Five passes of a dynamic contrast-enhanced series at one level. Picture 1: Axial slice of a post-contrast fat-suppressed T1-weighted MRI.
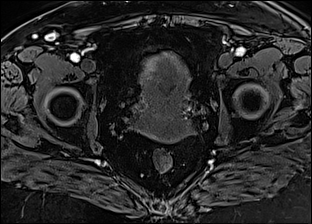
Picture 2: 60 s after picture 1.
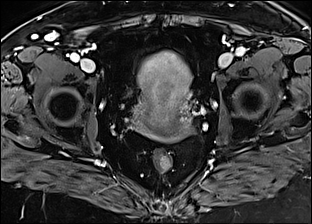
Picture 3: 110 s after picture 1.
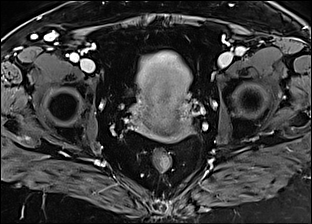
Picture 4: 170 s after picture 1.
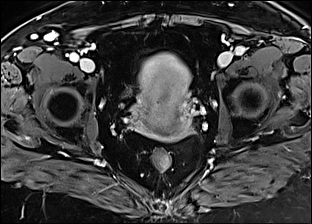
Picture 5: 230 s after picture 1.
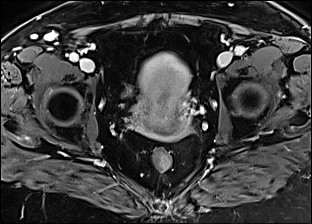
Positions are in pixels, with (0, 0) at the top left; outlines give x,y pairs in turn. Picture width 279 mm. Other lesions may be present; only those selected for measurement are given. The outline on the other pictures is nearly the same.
- Uterus with the tumor inside it: 6.6 × 4.5 cm; outline (164,52,173,54,186,65,190,78,173,118,167,124,158,125,148,117,147,99,140,84,140,72,147,59)
Signal of the uterus with the tumor inside it, relative to picture 1: 2.0× on picture 2, 2.1× on picture 3, 2.2× on picture 4 and 2.2× on picture 5.
The tumor in the uterus proved to be endometrioid endometrial carcinoma.